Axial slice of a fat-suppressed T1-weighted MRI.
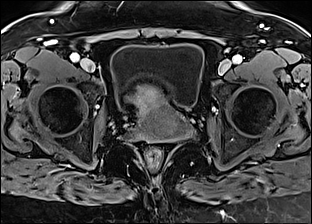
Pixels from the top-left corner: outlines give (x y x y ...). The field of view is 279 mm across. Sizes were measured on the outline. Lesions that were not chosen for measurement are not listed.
- Outer part of the uterus: 28 × 21 mm; outline (139 83 151 83 159 87 162 92 162 97 159 103 154 105 141 105 136 104 133 100 132 89 134 85)